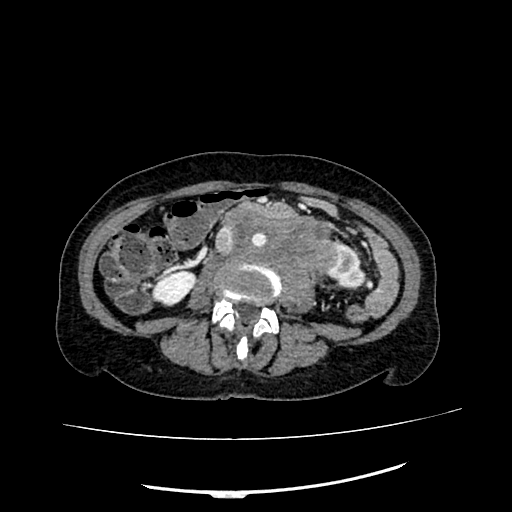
Picture 1: Axial slice of a contrast-enhanced CT, soft-tissue window (W 360, L 60).
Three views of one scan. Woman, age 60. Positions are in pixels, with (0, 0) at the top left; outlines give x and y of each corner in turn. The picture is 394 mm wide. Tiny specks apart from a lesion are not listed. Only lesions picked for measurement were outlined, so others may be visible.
FINDINGS: A retroperitoneal mass is seen (9.8 × 5.8 cm, averaging 70 HU); <outline>242 207 273 219 306 216 315 220 324 220 331 225 330 238 335 249 335 264 316 279 313 286 313 304 308 309 301 312 287 310 280 302 284 285 276 272 251 260 235 258 231 254 232 241 225 224 225 215 230 209</outline>.
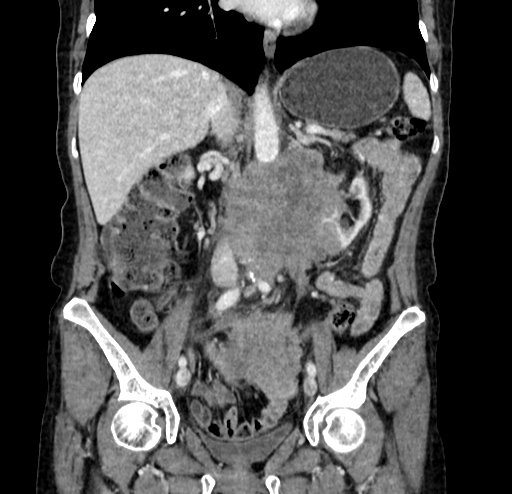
Picture 2: Contrast-enhanced CT, coronal reformat, soft-tissue window (W 360, L 60).
FINDINGS:
1. Pelvic mass: 6.7 × 6.3 cm, averaging 70 HU; <outline>260 311 260 314 285 312 290 314 293 321 290 329 297 331 301 341 299 362 295 365 297 375 282 378 240 378 231 375 228 365 219 358 224 353 228 338 228 324 236 320 234 318 240 317 236 316</outline>.
2. A retroperitoneal mass is seen (10.9 × 9.9 cm, averaging 65 HU); <outline>303 148 318 151 323 157 322 170 343 177 338 184 338 189 345 194 343 200 347 205 323 219 324 223 329 224 339 236 339 254 283 267 282 273 278 274 274 281 254 276 255 271 248 267 247 257 232 251 231 238 236 235 228 230 226 224 231 213 226 211 225 201 229 199 224 195 232 177 241 174 248 164 273 162 278 152</outline>.
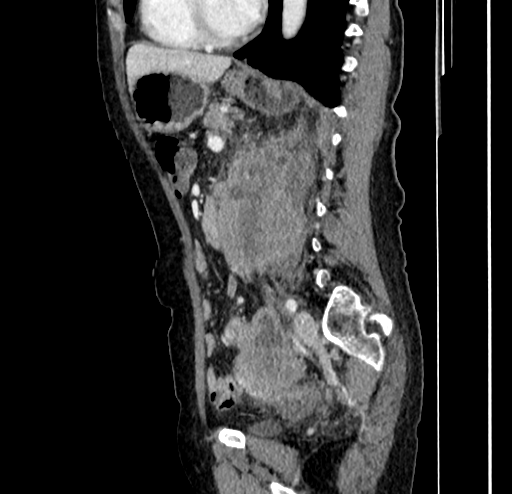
Picture 3: Contrast-enhanced CT, sagittal reformat, soft-tissue window (W 360, L 60).
FINDINGS:
1. Retroperitoneal mass: 10.7 cm in long axis, mean 65 HU; <outline>265 145 286 145 295 150 289 159 288 166 292 176 285 185 285 192 295 199 291 200 304 211 304 223 310 234 303 245 284 252 275 262 254 267 252 273 240 275 230 266 223 252 222 244 226 242 219 239 216 224 218 214 216 213 216 203 218 200 214 184 228 177 229 164 236 157 236 153</outline>.
2. A pelvic mass is seen (6.2 × 4.2 cm, mean 60 HU); <outline>270 308 285 324 283 332 289 338 294 355 307 365 303 375 287 378 261 378 248 375 254 365 238 359 241 352 238 342 234 340 241 332 253 329 251 324 258 309</outline>.
In three dimensions the retroperitoneal mass is 9.9 × 5.8 × 11.0 cm (long axis, short axis, height), with a volume near 270 mL.